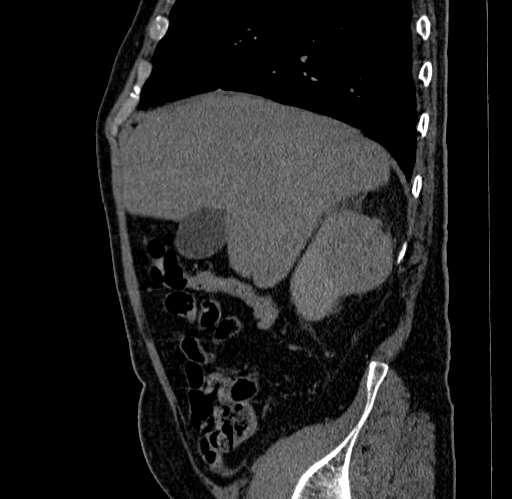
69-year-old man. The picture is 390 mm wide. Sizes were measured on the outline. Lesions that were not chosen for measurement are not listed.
Measured lesion: Mass in the right kidney: 6.6 × 6.3 cm, mean 60 HU.
Contrast-enhanced CT (delayed phase), sagittal reformat, soft-tissue window (W 450, L 110).